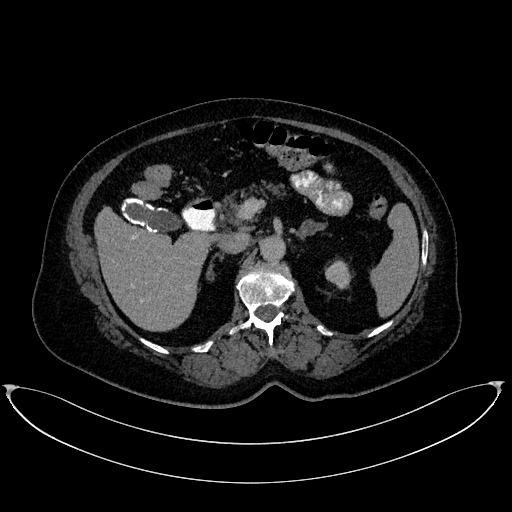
Picture 1: Contrast-enhanced CT (venous phase), axial slice, soft-tissue window (W 400, L 90).
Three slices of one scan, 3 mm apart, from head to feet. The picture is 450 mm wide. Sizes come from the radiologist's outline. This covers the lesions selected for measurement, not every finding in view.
FINDINGS:
1. The picture shows a right adrenal lesion, 10 mm in long axis, mean 15 HU.
2. The picture shows a lesion in the left adrenal gland, 16 × 15 mm, averaging 30 HU.
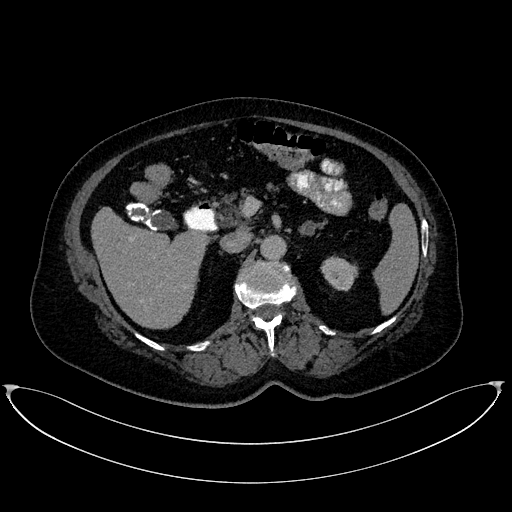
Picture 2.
FINDINGS: Lesion in the left adrenal gland: 15 × 13 mm, averaging 30 HU.
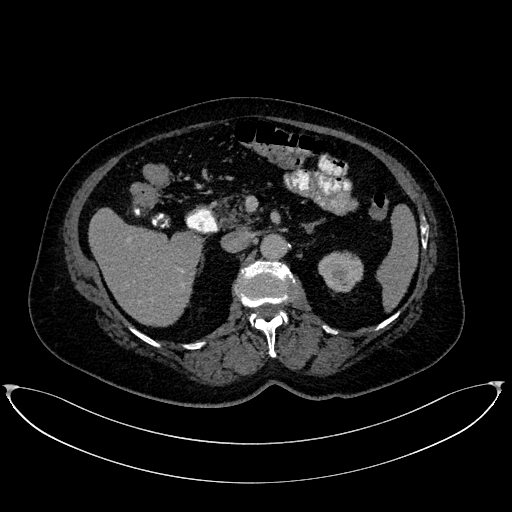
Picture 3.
FINDINGS: Outer part of the lesion in the left adrenal gland: 10 × 7 mm.